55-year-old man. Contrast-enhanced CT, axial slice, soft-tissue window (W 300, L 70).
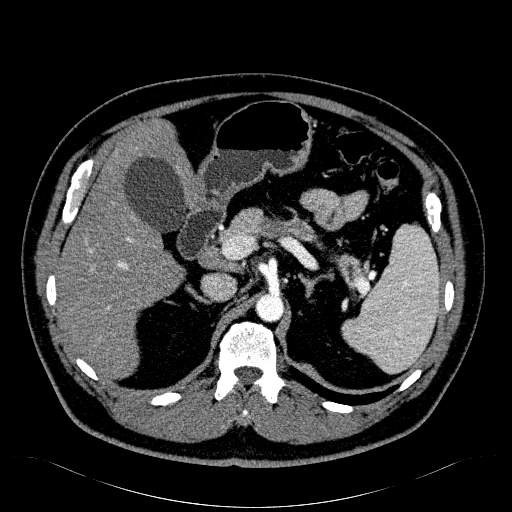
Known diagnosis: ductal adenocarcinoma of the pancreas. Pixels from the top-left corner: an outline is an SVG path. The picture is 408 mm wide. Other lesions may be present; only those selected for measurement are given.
Measured lesion:
- Pancreatic body mass: 4.3 × 1.4 cm, about 65 HU; outline M262 217L273 223L296 219L309 225V234L307 239L304 240L289 233H282L271 239H266L259 235L256 227Z